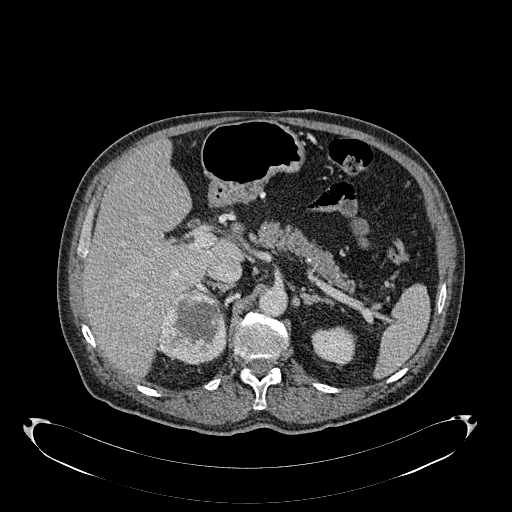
Picture 1: Venous-phase CT, axial slice, soft-tissue window (W 400, L 40).
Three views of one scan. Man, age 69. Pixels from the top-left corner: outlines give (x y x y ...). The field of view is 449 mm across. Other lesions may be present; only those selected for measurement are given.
FINDINGS: Right renal mass: 7.0 cm in long axis; outline (195 284 206 285 216 296 222 308 226 326 225 343 222 350 209 360 199 363 179 360 165 353 158 342 158 327 166 310 175 298).
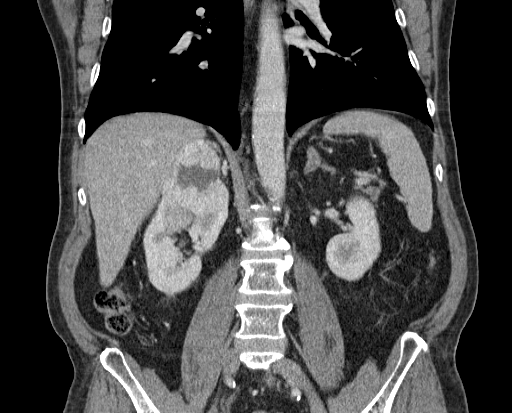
Picture 2: Contrast-enhanced CT (venous phase), coronal reformat, soft-tissue window.
FINDINGS:
1. Outer part of the mass in the right kidney: 4.3 × 3.4 cm; outline (162 196 174 196 180 199 187 209 191 210 190 211 192 218 188 227 176 229 171 233 175 235 169 239 155 239 152 237 153 236 150 235 159 234 154 228 159 225 154 223 156 220 154 216 155 211).
2. Right renal mass: 7.0 × 5.2 cm; outline (190 140 209 140 217 155 227 194 223 208 216 215 195 215 172 186 164 183 167 180 166 176 171 175 173 170 173 164 181 148).
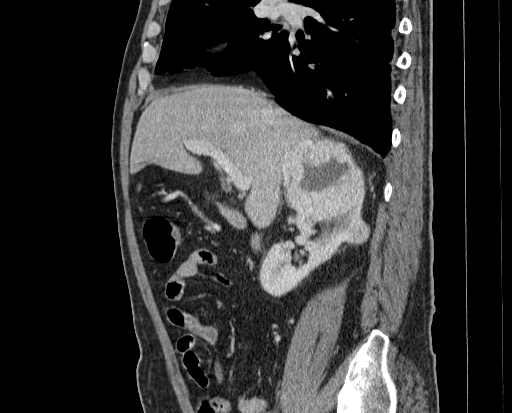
Picture 3: Sagittal reformat of a venous-phase CT, soft-tissue window (W 400, L 40).
FINDINGS:
1. The picture shows a right renal mass, 7.8 × 7.3 cm; outline (334 137 343 144 341 145 360 171 364 184 362 185 363 195 354 203 353 207 347 208 342 215 313 217 303 215 295 209 297 205 291 183 283 182 284 176 282 174 282 160 286 151 300 141).
2. The picture shows the outer part of the mass in the right kidney, 3.5 × 2.7 cm; outline (349 211 355 211 361 221 361 224 365 225 365 233 367 234 368 238 362 241 352 241 353 240 348 237 329 236 329 234 335 231 334 229 336 228 350 227 353 224 353 221 341 218 343 217 342 216 350 215).
Over the whole scan the right renal mass measures 7.1 × 6.1 cm across and 7.1 cm from top to bottom, about 130 mL.
IMPRESSION: The right renal mass proved to be clear cell renal cell carcinoma.